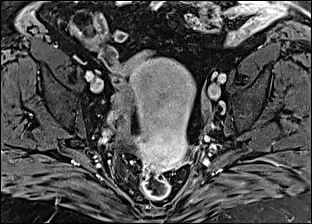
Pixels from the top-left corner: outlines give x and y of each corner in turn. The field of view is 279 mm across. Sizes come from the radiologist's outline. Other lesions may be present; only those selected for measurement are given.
- Tumor-bearing uterus: 100 mm in long axis; <outline>155 58 171 58 187 68 195 88 185 128 185 150 181 164 175 167 162 167 149 161 139 152 135 140 139 133 138 108 130 77 138 65</outline>
Axial slice of a post-contrast fat-suppressed T1-weighted MRI.